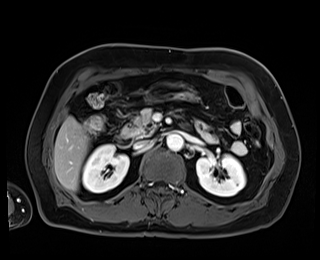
Picture 1: Post-contrast fat-suppressed T1-weighted MRI, axial slice.
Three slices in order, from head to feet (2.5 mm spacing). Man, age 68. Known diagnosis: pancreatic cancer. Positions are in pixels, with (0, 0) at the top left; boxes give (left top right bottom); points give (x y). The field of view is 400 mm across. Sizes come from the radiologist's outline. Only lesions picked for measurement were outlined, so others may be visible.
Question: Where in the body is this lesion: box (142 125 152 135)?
Answer: Mass in the pancreas, 15 × 12 mm.
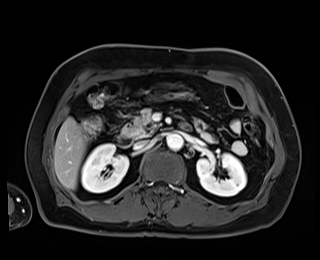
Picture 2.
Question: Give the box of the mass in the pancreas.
Answer: Box (143 125 151 134), 13 × 10 mm.
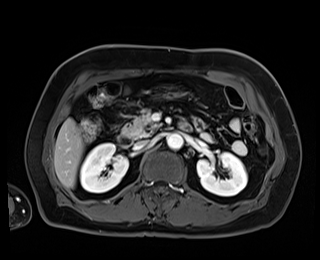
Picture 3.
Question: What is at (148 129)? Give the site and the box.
Answer: Mass in the pancreas, 16 × 12 mm; box (145 127 156 135).